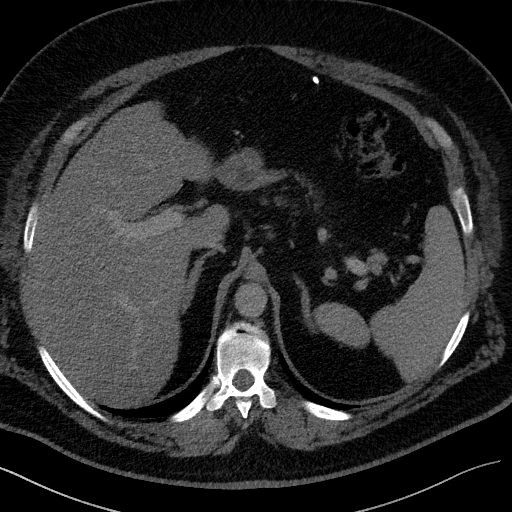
Picture 1: Axial slice of a CT, soft-tissue window (W 450, L 110).
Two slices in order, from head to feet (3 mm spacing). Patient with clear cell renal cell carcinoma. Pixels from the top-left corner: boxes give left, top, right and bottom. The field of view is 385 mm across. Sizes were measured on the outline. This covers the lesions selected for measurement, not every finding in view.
- Outer part of the right adrenal lesion: 6 mm in long axis; <box>194 260 201 267</box>
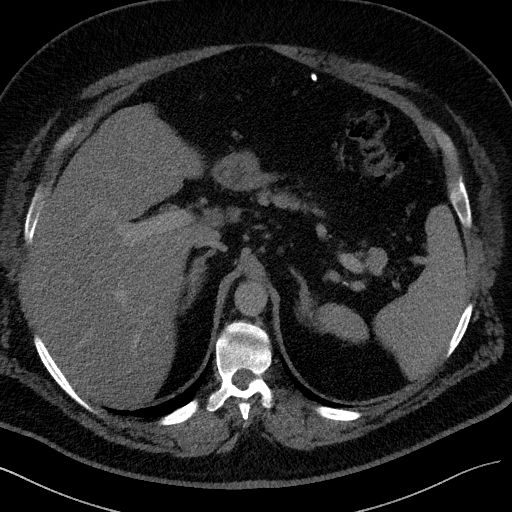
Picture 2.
- Right adrenal lesion: 12 × 10 mm, averaging 35 HU; <box>193 256 205 270</box>